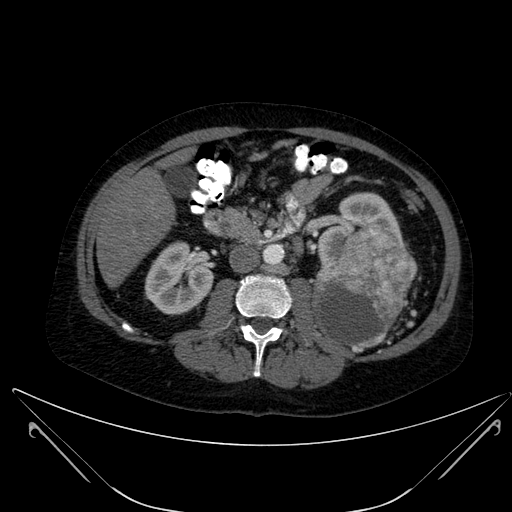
Axial slice of a contrast-enhanced CT, soft-tissue window, mean of 3 thin slices.
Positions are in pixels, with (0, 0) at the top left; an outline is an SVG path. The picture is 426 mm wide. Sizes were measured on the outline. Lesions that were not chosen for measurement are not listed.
Measured lesion:
- Left renal mass: 103 × 75 mm; outline M379 226L398 238L414 260L415 274L399 312L379 343L354 346L324 336L313 318L312 294L320 268L355 231Z
The left renal mass proved to be clear cell renal cell carcinoma.